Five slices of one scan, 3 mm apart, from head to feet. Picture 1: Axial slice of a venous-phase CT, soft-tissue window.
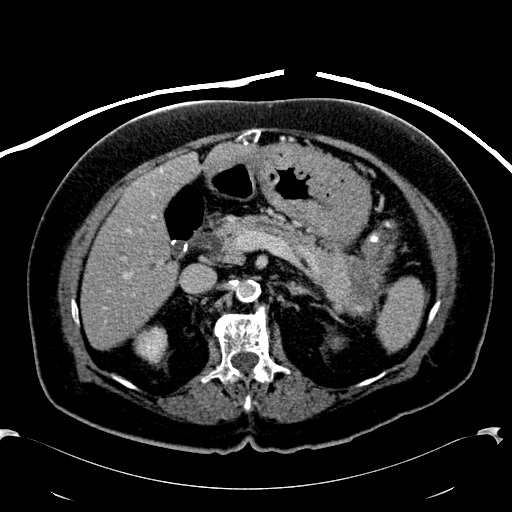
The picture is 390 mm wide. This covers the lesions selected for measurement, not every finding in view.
- Pancreatic tail mass: 4.5 × 3.0 cm
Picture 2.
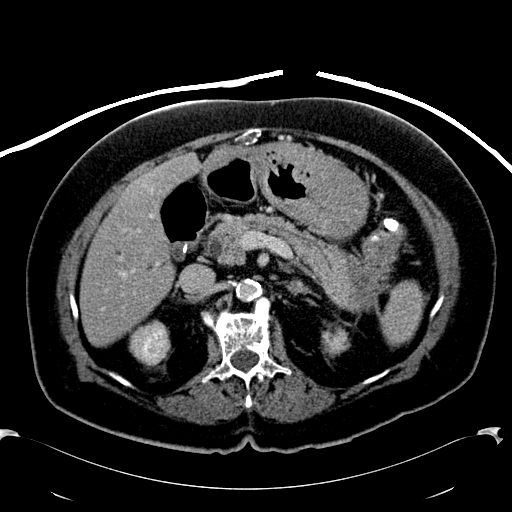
- Pancreatic tail mass: 4.4 × 1.9 cm
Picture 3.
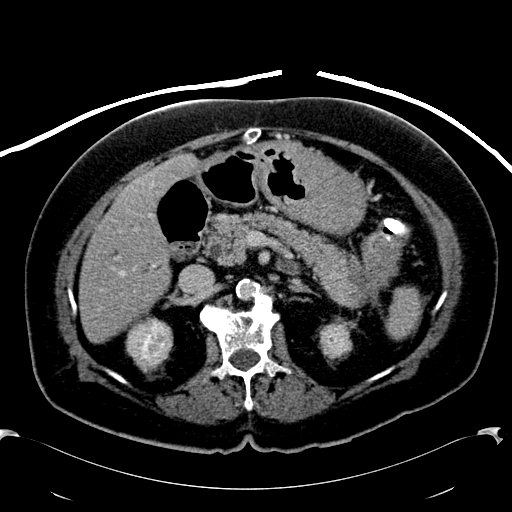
- Edge of the pancreatic tail mass: 3.7 × 1.6 cm
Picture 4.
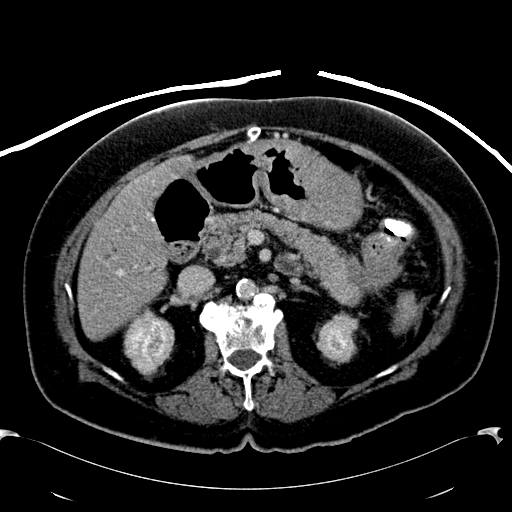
- Edge of the pancreatic tail mass: 3.2 cm in long axis
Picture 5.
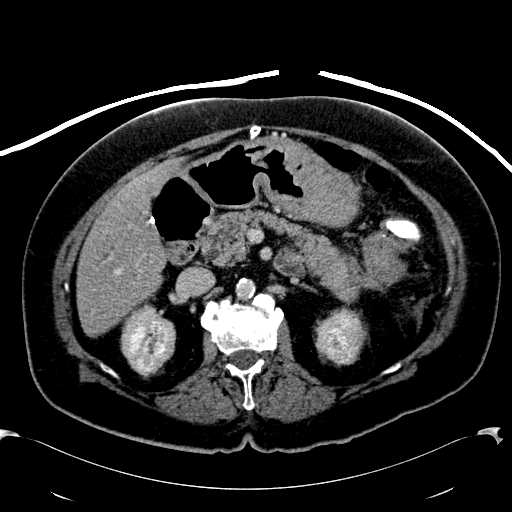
- Edge of the pancreatic tail mass: 3.1 × 1.3 cm
The pancreatic tail mass proved to be ductal adenocarcinoma of the pancreas.